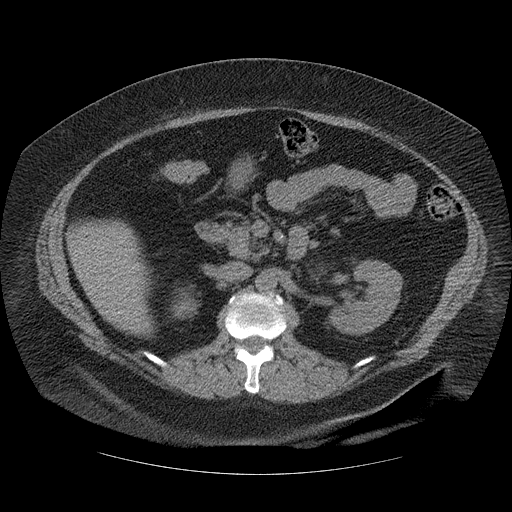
Picture 1: Axial slice of a CT, soft-tissue window (W 400, L 40).
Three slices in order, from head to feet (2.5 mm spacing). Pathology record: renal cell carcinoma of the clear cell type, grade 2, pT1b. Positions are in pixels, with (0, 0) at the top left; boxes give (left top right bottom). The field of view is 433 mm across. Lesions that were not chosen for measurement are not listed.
Measured lesion: Outer part of the mass in the left kidney: 13 × 9 mm; box (317 262 327 276).
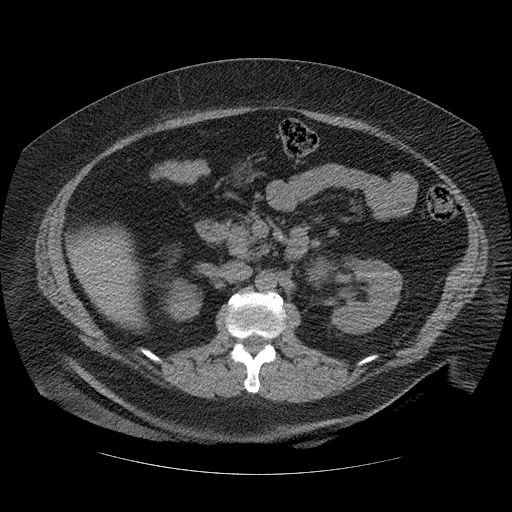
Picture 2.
The outer part of the mass in the left kidney is seen (27 mm in long axis); box (307 256 332 287).
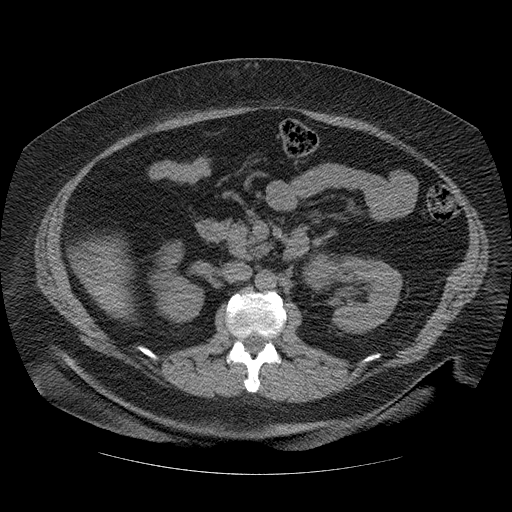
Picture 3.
The picture shows a mass in the left kidney, 32 mm in long axis, mean 20 HU; box (304 254 337 289).